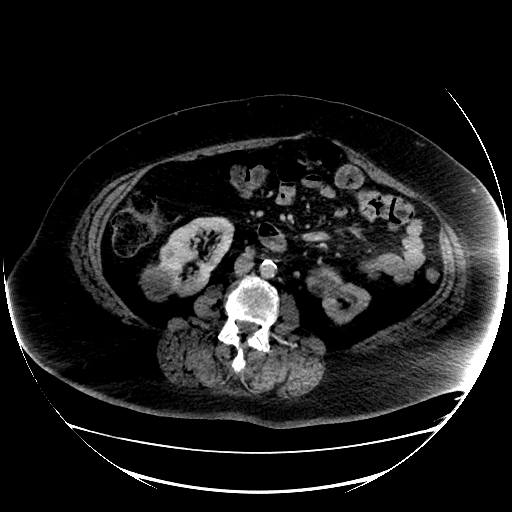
Picture 1: Axial slice of a contrast-enhanced CT, soft-tissue window.
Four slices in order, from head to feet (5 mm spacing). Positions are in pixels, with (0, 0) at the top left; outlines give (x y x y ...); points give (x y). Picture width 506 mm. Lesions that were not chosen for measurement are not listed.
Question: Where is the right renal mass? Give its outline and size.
Answer: Outline (148 265 160 266 170 271 173 277 173 285 170 293 166 299 161 301 151 300 144 295 142 290 140 276 143 269), 38 × 33 mm.
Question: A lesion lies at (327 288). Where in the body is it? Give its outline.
Answer: Left renal mass, 38 mm in long axis; outline (320 266 328 266 338 270 342 280 342 289 340 294 336 297 331 298 320 298 311 294 308 290 306 281 307 274 310 269).
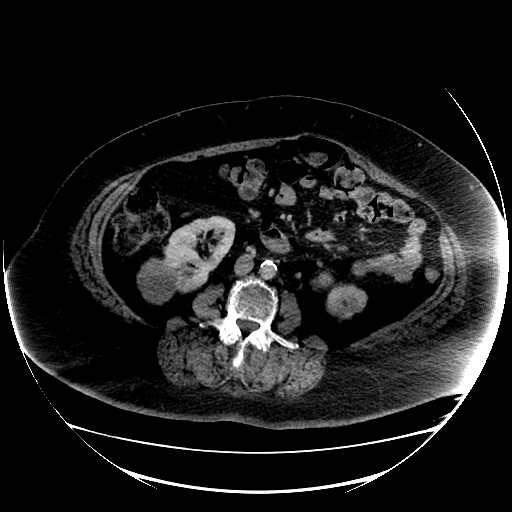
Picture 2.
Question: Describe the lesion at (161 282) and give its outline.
Answer: Right renal mass, 48 × 41 mm; outline (152 257 156 257 165 262 173 268 177 277 177 284 172 297 160 304 146 301 137 285 136 278 141 265).
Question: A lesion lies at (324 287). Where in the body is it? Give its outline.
Answer: Edge of the left renal mass, 26 × 20 mm; outline (324 270 331 272 334 279 334 284 332 287 322 292 312 291 309 283 310 279).
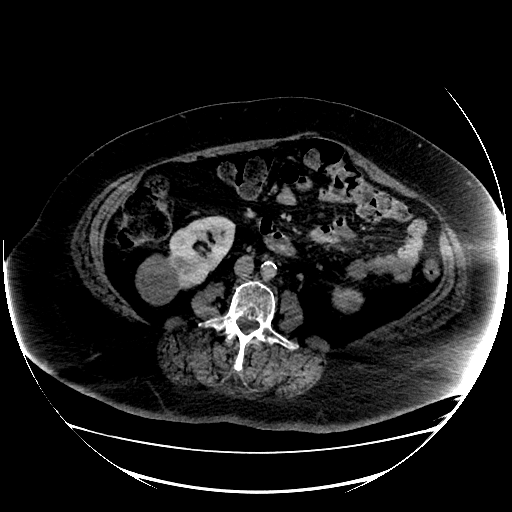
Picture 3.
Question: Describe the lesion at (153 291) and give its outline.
Answer: Right renal mass, 52 × 44 mm; outline (155 253 163 255 174 266 179 279 175 296 162 304 153 304 144 300 135 285 138 267 143 260).
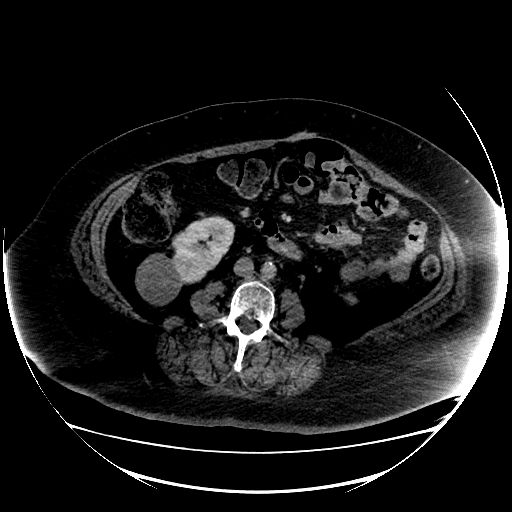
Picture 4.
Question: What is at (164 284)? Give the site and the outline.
Answer: Right renal mass, 53 mm in long axis; outline (154 253 161 253 168 256 177 268 181 279 181 286 177 296 164 305 155 305 146 301 137 291 135 284 137 268 148 255).
Tissue diagnosis of the left renal mass: clear cell RCC.